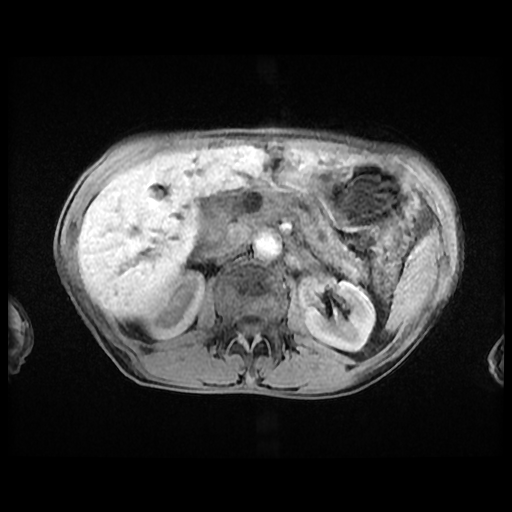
Picture 1: Axial slice of a fat-suppressed T1-weighted MRI.
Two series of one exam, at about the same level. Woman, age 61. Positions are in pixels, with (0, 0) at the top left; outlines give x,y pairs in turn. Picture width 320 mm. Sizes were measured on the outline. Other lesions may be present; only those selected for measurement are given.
- Outlined region along the pancreatic duct: 37 × 6 mm; outline (294,197,312,207,318,226,326,235,327,243,323,243,319,238,311,224,309,217,299,207,288,203,288,198)
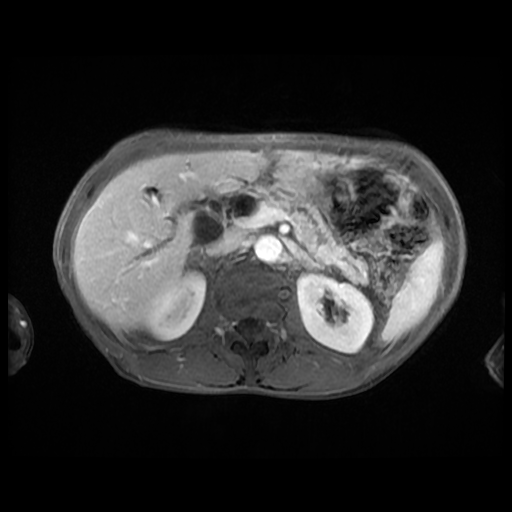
Picture 2: Axial slice of a post-contrast fat-suppressed T1-weighted MRI.
- Outlined region along the pancreatic duct (part 1 of 2): 32 × 8 mm; outline (291,205,303,205,313,212,327,237,325,245,316,245,314,234,305,216,291,212)
- Outlined region along the pancreatic duct (part 2 of 2): 16 × 4 mm; outline (343,256,347,258,353,265,359,268,359,272,357,272,351,266,340,261,339,258)